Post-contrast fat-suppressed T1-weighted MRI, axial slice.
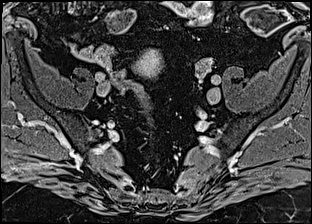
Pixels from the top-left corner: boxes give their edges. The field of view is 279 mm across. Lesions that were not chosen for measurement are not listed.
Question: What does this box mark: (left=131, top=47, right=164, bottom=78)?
Answer: Outer part of the uterus, 3.1 cm in long axis.